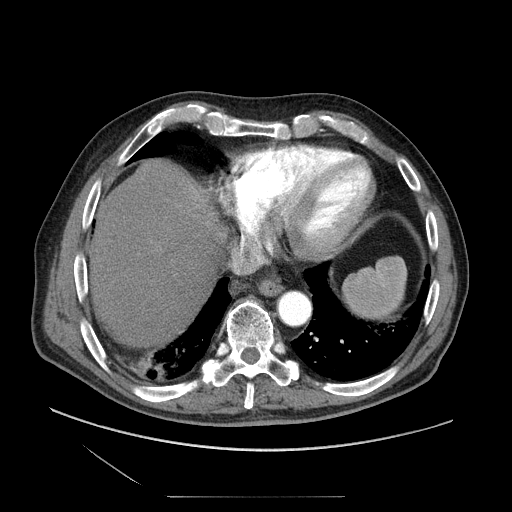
Picture 1: Axial slice of a contrast-enhanced CT (arterial phase), soft-tissue window.
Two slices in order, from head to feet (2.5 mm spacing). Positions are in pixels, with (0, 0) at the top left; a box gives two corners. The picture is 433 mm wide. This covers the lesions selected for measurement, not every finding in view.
The picture shows a mediastinal lymph node, 10 mm in short axis; box x1=231 y1=282 x2=248 y2=292.
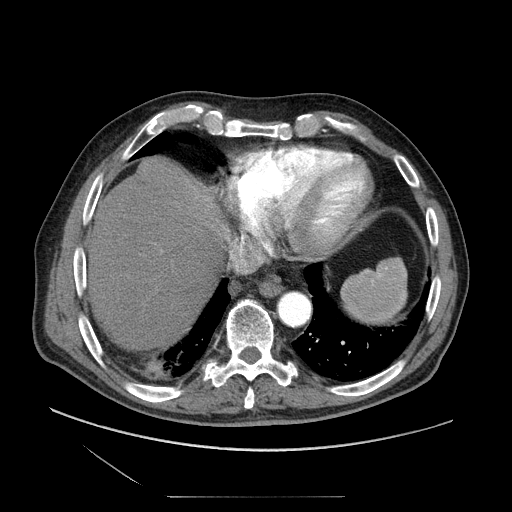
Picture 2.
Outer part of the mediastinal lymph node: 10 × 8 mm; box x1=232 y1=282 x2=242 y2=291.